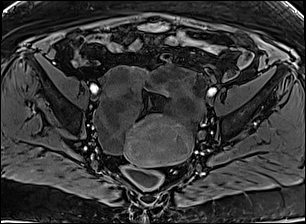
Picture 1: Axial slice of a post-contrast fat-suppressed T1-weighted MRI.
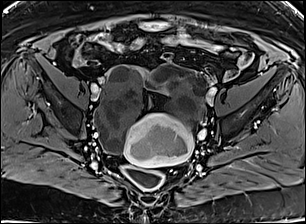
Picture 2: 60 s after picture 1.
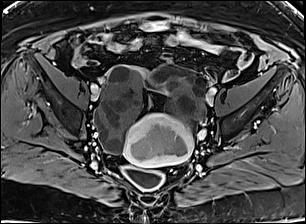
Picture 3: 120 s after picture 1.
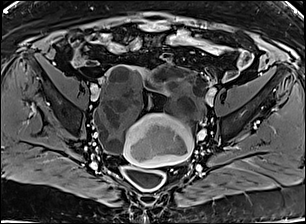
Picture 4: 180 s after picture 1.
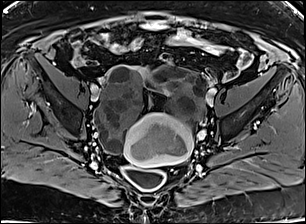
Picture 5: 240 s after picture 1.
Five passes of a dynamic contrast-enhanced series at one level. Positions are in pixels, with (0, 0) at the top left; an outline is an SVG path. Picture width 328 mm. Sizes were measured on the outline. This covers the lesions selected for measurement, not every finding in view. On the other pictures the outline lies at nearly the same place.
A mass in the right ovary is seen (9.6 × 4.7 cm); outline M116 66H124L140 75L143 106L134 122L124 132L120 153L112 154L105 152L99 141L94 112L109 70Z. The picture shows a uterine tumor, 6.7 × 4.2 cm; outline M157 119L178 129L187 140L189 150L184 157L162 156L139 163L128 154V145L148 121Z. The picture shows a lesion in the left ovary, 7.5 cm in long axis; outline M168 63L202 74L207 83L203 95L206 112L203 117L195 121L174 117L166 106L172 98L171 90L152 85L148 80V73Z.
Compared with picture 1, the mass in the right ovary has a signal of 1.1× on picture 2, 1.1× on picture 3, 1.2× on picture 4 and 1.2× on picture 5.
Pathology of the uterine tumor: endometrioid adenocarcinoma of the endometrium.